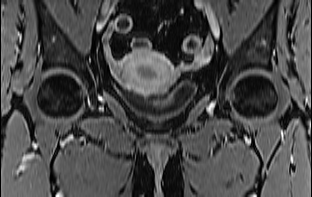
Coronal reformat of a fat-suppressed T1-weighted MRI.
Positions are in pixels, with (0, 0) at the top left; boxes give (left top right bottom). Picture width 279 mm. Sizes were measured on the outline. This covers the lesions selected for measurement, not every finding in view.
- Tumor-bearing uterus: 55 mm in long axis; box (115 47 175 91)
Tissue diagnosis of the tumor in the uterus: endometrial carcinoma, endometrioid type.